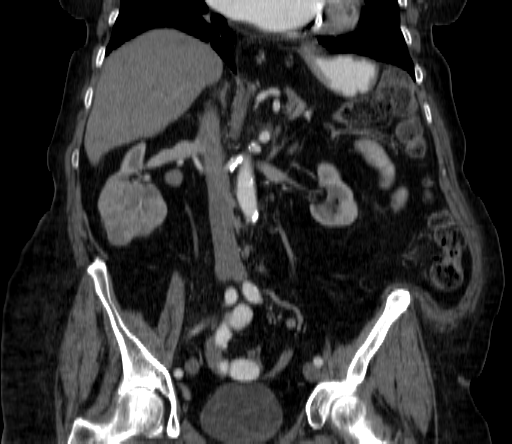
Contrast-enhanced CT, coronal reformat, soft-tissue window (W 450, L 110).
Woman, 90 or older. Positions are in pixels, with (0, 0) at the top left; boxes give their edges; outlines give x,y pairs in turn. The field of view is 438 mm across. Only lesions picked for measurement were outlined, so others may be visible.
The picture shows a right renal mass, 62 × 58 mm, averaging 80 HU; outline (114,175,127,175,132,184,151,184,160,193,166,208,163,220,145,236,134,237,126,244,111,244,98,209,99,196). The outer part of the right adrenal lesion is seen (6 mm in long axis); box (left=215, top=91, right=221, bottom=95).
Pathology of the right renal mass: clear cell RCC.